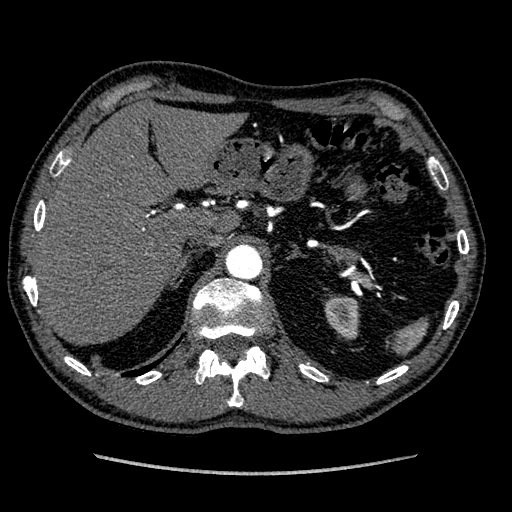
Picture 1: Axial slice of a CT, soft-tissue window (W 450, L 110).
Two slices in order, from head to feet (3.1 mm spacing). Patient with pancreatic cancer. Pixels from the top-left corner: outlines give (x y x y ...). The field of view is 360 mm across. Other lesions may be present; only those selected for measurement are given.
- Outer part of the outlined region in the pancreas: 25 × 9 mm; outline (326 245 348 248 358 252 359 258 352 261 337 258 326 250)
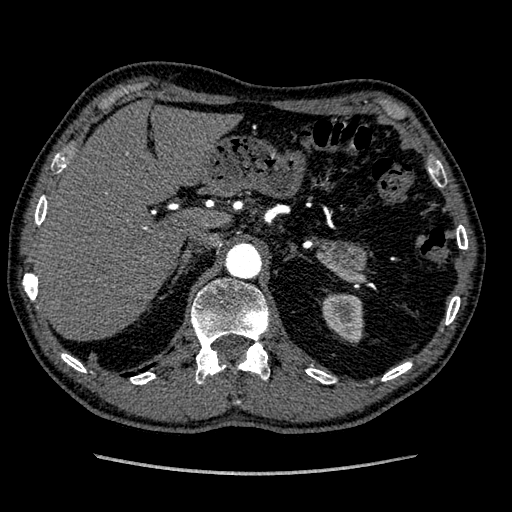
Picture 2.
- Outlined region in the pancreas: 44 × 17 mm; outline (310 236 337 240 357 246 365 253 366 264 357 270 342 265 313 244)